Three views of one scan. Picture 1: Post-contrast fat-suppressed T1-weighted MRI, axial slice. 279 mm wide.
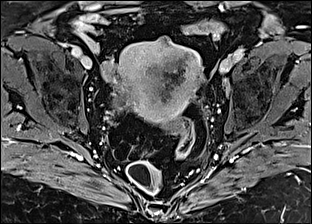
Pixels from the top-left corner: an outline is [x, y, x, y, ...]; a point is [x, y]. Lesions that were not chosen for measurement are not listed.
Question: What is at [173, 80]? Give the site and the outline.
Answer: Uterus (wall and tumor together), 79 mm in long axis; outline [167, 36, 175, 43, 199, 53, 203, 66, 199, 88, 181, 115, 152, 122, 136, 115, 126, 103, 118, 77, 119, 58, 127, 45, 156, 41].
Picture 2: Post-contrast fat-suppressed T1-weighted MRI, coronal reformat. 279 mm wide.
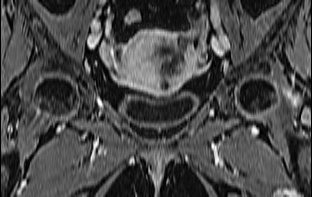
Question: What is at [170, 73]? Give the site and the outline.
Answer: Uterus (wall and tumor together), 76 mm in long axis; outline [147, 27, 186, 31, 191, 36, 192, 46, 201, 60, 198, 69, 201, 72, 184, 83, 177, 93, 172, 95, 143, 93, 119, 82, 117, 70, 120, 56, 136, 31].
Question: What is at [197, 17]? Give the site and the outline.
Answer: Region outlined as a left pelvic lymph node; outline [191, 9, 199, 9, 202, 16, 199, 21, 189, 19, 187, 17, 188, 12].
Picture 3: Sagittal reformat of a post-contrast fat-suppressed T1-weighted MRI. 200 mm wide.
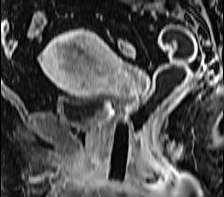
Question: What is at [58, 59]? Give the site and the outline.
Answer: Uterus (wall and tumor together), 83 mm in long axis; outline [75, 27, 84, 27, 94, 31, 122, 61, 128, 73, 118, 91, 92, 95, 70, 95, 64, 93, 44, 73, 37, 56, 57, 34].
Whole uterus (wall and tumor together): 85 × 79 × 62 mm (long axis, short axis, height); volume about 170 mL.
The tumor in the uterus proved to be endometrial carcinoma, endometrioid type.